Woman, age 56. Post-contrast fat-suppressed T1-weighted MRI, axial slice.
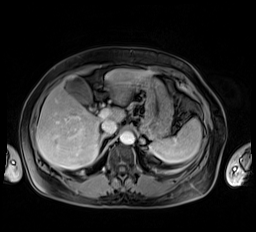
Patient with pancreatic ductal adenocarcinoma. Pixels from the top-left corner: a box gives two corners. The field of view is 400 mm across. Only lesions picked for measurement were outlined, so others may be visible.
[{"finding": "small part of the lesion in the liver", "box": "x1=55 y1=139 x2=57 y2=143"}]